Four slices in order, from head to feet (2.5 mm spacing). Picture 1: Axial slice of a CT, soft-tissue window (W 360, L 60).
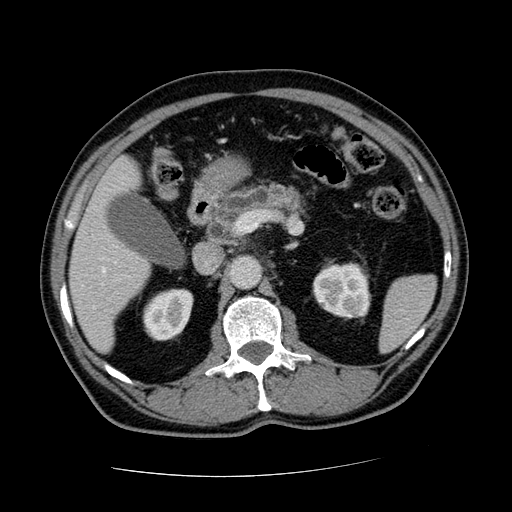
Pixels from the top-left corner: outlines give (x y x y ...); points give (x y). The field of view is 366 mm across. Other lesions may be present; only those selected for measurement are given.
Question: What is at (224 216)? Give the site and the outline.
Answer: Outlined region in the pancreas, 32 mm in long axis, averaging 45 HU; outline (222 205 230 209 238 211 238 215 232 225 234 232 238 240 236 244 222 244 209 235 208 231 209 219 213 206).
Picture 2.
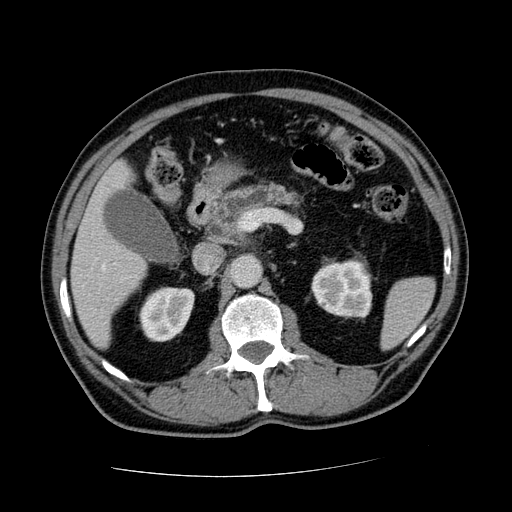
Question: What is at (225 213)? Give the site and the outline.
Answer: Region outlined for the tumor in the pancreas, 35 × 25 mm, mean 50 HU; outline (228 198 237 201 243 207 237 219 242 242 234 246 216 241 207 226 212 206 218 201).
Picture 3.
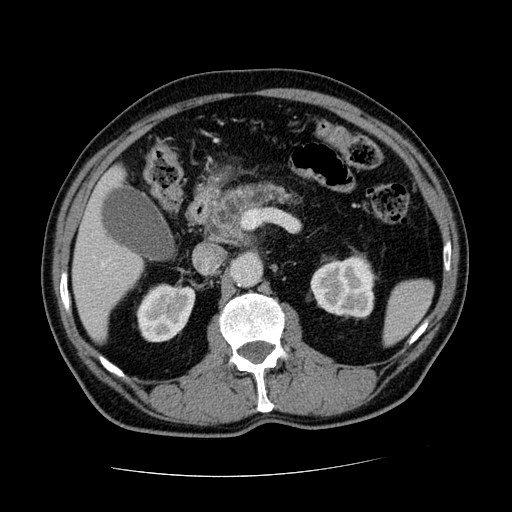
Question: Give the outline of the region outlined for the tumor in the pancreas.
Answer: Outline (231 191 243 192 248 204 241 216 247 239 237 247 217 242 206 221 213 203), 41 × 29 mm, averaging 55 HU.
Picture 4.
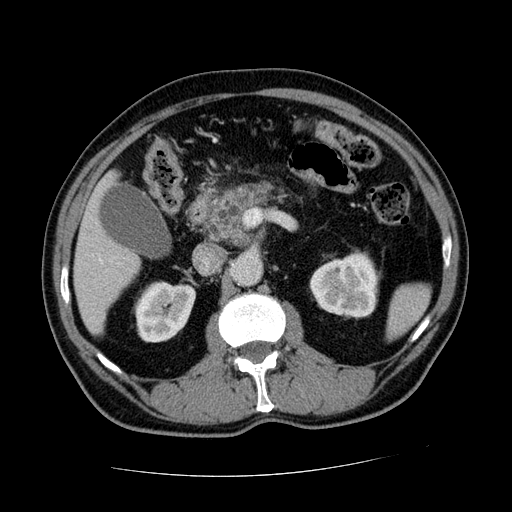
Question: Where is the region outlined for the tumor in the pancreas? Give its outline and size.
Answer: Outline (231 191 237 191 241 194 246 207 244 217 249 237 247 241 240 244 215 238 204 222 214 202), 39 × 30 mm, mean 60 HU.